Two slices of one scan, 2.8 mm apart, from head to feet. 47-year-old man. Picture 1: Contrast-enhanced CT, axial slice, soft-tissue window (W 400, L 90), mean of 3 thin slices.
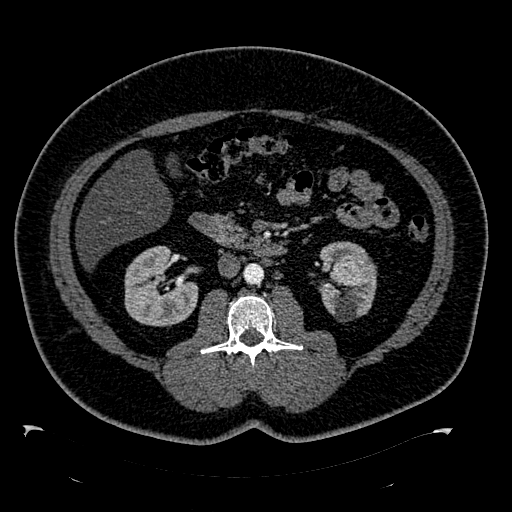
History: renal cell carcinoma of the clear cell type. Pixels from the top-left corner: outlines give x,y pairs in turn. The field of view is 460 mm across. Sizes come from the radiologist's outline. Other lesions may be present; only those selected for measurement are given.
FINDINGS: Left renal mass: 30 × 27 mm, about 135 HU; outline (344,256,352,256,359,259,362,261,364,265,365,275,360,283,355,285,347,285,342,284,336,280,334,276,333,268,335,262,339,257).
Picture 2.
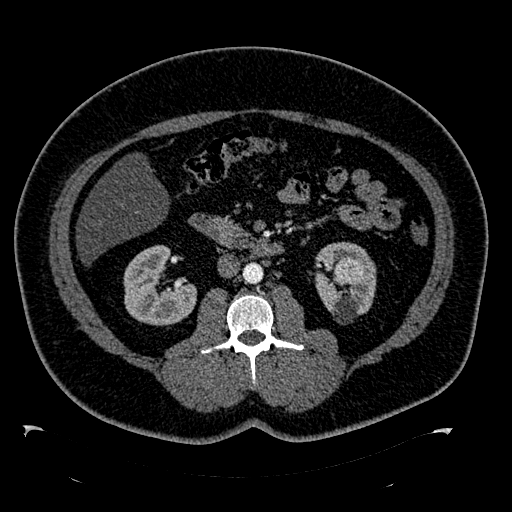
FINDINGS: A left renal mass is seen (28 × 24 mm, about 145 HU); outline (344,258,350,258,360,262,363,266,364,271,364,275,362,280,357,283,352,284,344,283,340,281,336,277,335,273,335,267,338,261).